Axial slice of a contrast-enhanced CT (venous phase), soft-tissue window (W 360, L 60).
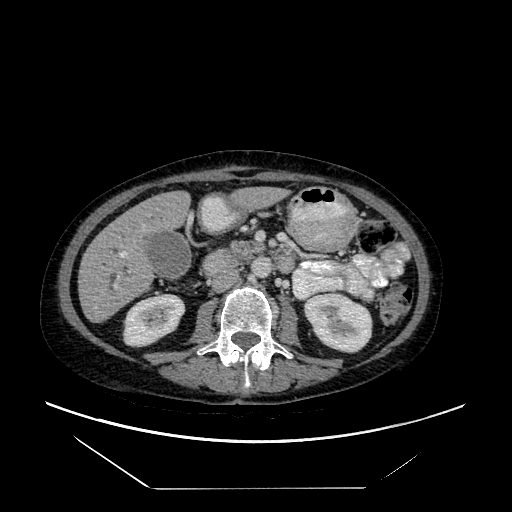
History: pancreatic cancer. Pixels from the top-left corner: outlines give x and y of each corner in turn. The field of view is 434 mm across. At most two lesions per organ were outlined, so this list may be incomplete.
Tumor in the pancreas: 2.9 cm in long axis, averaging 65 HU; <outline>242 242 255 242 263 244 264 247 263 250 249 258 239 258 235 257 231 246</outline>.